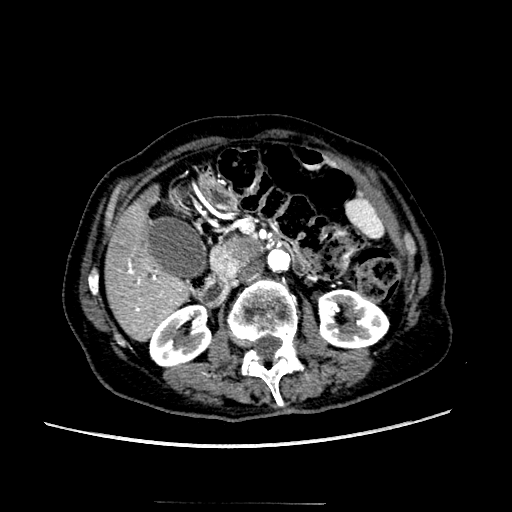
Picture 1: Contrast-enhanced CT, axial slice, soft-tissue window.
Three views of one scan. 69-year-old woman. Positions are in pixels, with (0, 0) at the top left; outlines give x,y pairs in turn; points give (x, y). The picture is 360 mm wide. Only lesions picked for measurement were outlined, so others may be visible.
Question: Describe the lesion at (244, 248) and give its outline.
Answer: Pancreatic mass, 2.2 cm in long axis; outline (240,237,252,239,256,244,257,253,254,258,249,260,241,260,230,255,228,249,229,241).
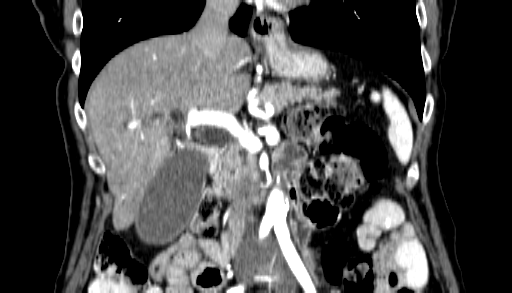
Picture 2: Coronal reformat of a contrast-enhanced CT, soft-tissue window.
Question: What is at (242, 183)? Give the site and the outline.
Answer: Pancreatic mass, 2.4 × 1.6 cm; outline (247,176,255,176,257,177,256,180,257,186,255,188,256,192,255,197,254,198,235,198,232,194,227,192,226,190,226,188,229,186,228,182,233,182,236,179,243,179).
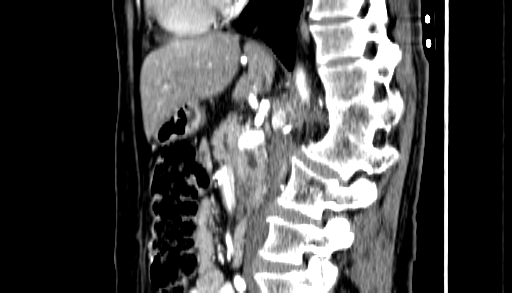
Picture 3: Contrast-enhanced CT, sagittal reformat, soft-tissue window.
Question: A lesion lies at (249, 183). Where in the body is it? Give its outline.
Answer: Pancreatic mass, 1.9 × 1.7 cm; outline (246,176,251,176,254,177,255,178,259,179,260,184,253,193,254,195,255,197,254,198,240,198,237,195,236,189,240,179,243,178).
In three dimensions the pancreatic mass is 2.2 × 1.7 × 1.6 cm (long axis, short axis, height), with a volume near 3.2 mL.
Tissue diagnosis of the pancreatic mass: pancreatic ductal adenocarcinoma.